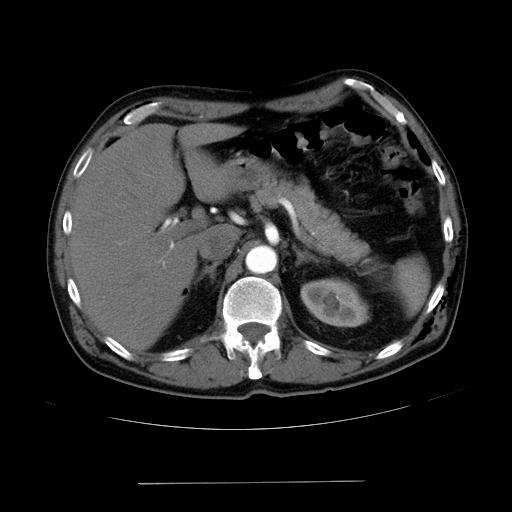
Picture 1: Contrast-enhanced CT, axial slice, soft-tissue window (W 400, L 90).
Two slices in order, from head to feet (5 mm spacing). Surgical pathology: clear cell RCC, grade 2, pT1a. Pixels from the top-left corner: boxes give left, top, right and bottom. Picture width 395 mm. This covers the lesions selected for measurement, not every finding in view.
FINDINGS: The picture shows the outer part of the left renal mass, 1.8 × 1.4 cm; <box>365 262 386 280</box>.
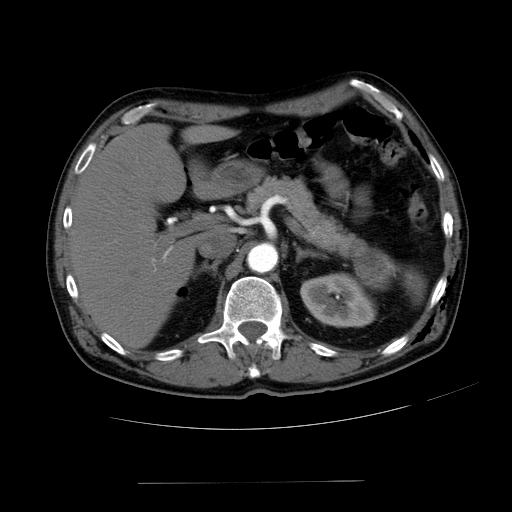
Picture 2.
FINDINGS: Left renal mass: 3.9 cm in long axis, averaging 40 HU; <box>354 246 394 290</box>.